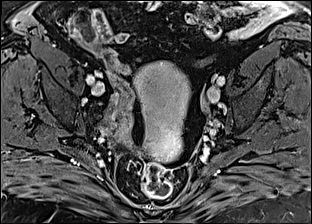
Axial slice of a post-contrast fat-suppressed T1-weighted MRI.
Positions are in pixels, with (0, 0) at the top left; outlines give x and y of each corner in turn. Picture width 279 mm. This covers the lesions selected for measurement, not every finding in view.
- Uterus (wall and tumor together): 91 × 48 mm; <outline>162 61 177 66 188 79 190 88 180 134 182 153 176 160 168 162 151 156 142 148 145 121 134 81 140 68</outline>